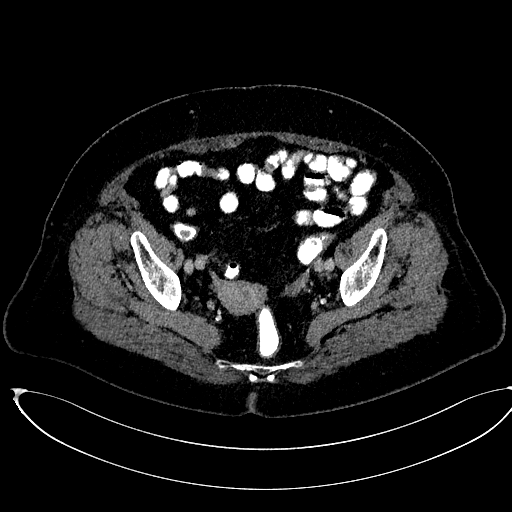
Contrast-enhanced CT (venous phase), axial slice, soft-tissue window.
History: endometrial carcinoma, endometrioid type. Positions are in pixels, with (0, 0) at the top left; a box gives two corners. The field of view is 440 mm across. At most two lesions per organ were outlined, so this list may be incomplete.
[{"finding": "uterine tumor", "details": "1.9 × 1.8 cm", "box": "x1=232 y1=283 x2=252 y2=303"}]